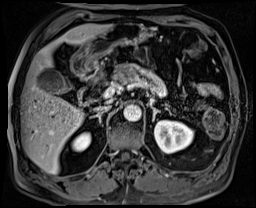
TECHNIQUE: Post-contrast fat-suppressed T1-weighted MRI, axial slice.
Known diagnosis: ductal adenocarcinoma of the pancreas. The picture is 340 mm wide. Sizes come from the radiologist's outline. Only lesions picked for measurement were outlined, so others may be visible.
FINDINGS: Mass in the head of the pancreas: 32 × 22 mm.